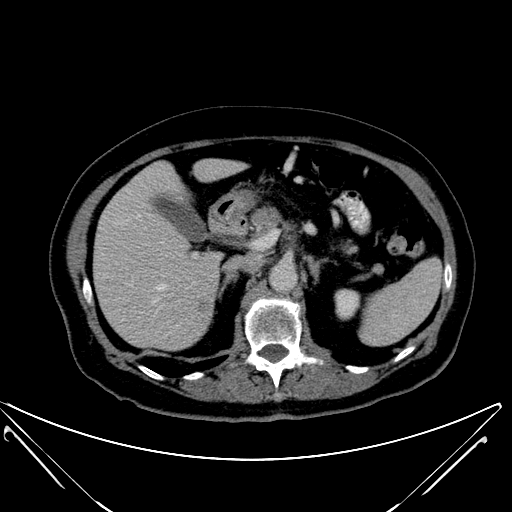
TECHNIQUE: Axial slice of a contrast-enhanced CT, soft-tissue window, mean of 3 thin slices.
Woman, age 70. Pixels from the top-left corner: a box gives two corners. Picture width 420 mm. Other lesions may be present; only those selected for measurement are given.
FINDINGS: A hepatic lesion is seen (13 × 12 mm); box x1=196 y1=297 x2=210 y2=311.